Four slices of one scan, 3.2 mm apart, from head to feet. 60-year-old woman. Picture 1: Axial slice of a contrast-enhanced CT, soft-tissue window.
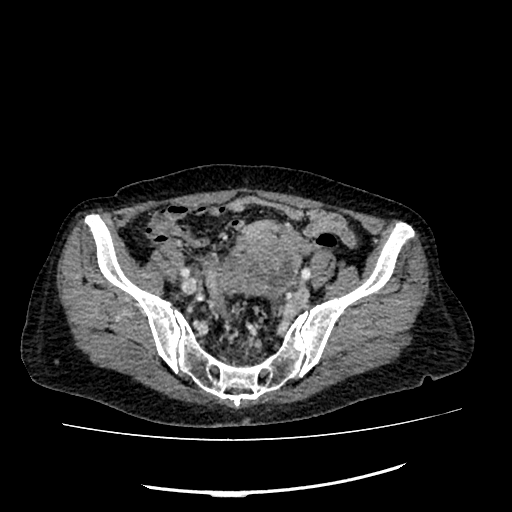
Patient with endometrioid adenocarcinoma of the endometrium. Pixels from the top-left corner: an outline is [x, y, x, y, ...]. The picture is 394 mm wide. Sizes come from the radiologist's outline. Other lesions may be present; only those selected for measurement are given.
Selected for measurement:
- Mass in the pelvis: 67 × 56 mm; outline [257, 228, 273, 229, 286, 233, 301, 256, 300, 271, 294, 285, 276, 296, 247, 296, 222, 290, 220, 284, 222, 263, 241, 234]
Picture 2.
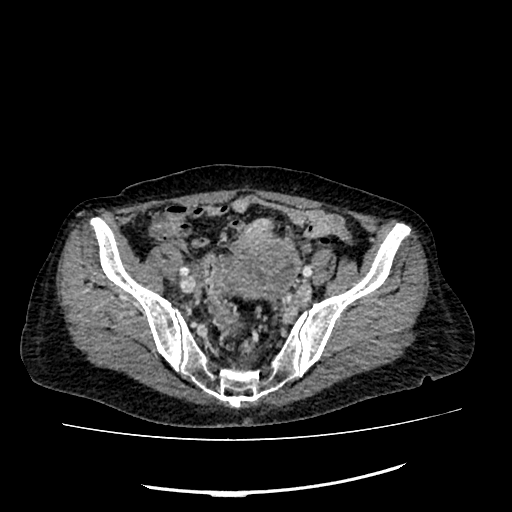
- Mass in the pelvis: 67 × 52 mm; outline [251, 233, 269, 233, 288, 238, 294, 243, 302, 264, 291, 289, 264, 299, 240, 298, 222, 292, 218, 284, 219, 266, 237, 240]
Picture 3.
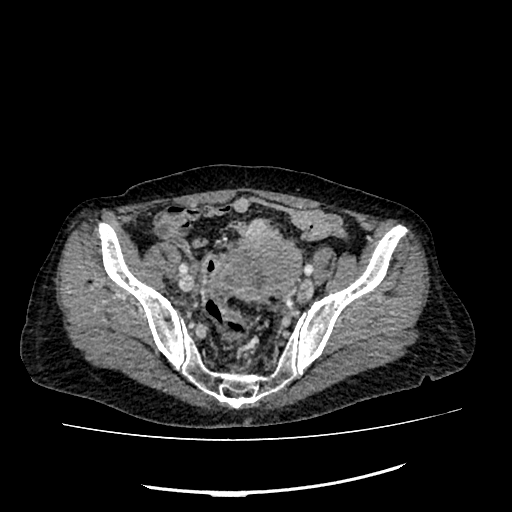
- Mass in the pelvis: 69 × 51 mm; outline [252, 236, 273, 236, 292, 242, 300, 254, 300, 269, 295, 283, 286, 293, 264, 301, 243, 302, 223, 295, 218, 290, 219, 263, 238, 241]
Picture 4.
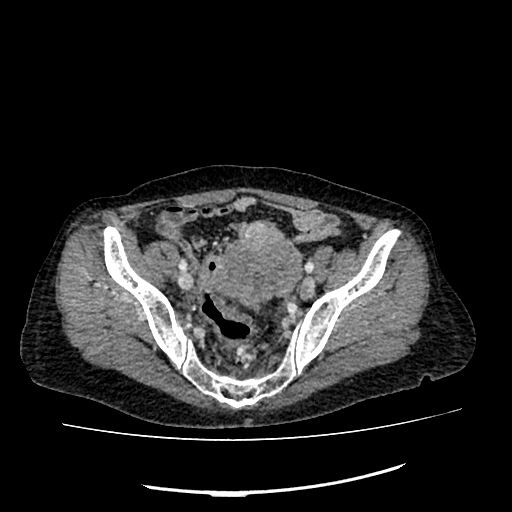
- Mass in the pelvis: 68 × 53 mm; outline [249, 237, 282, 238, 296, 247, 301, 259, 298, 281, 288, 294, 252, 306, 243, 305, 221, 294, 219, 277, 222, 260, 231, 243]